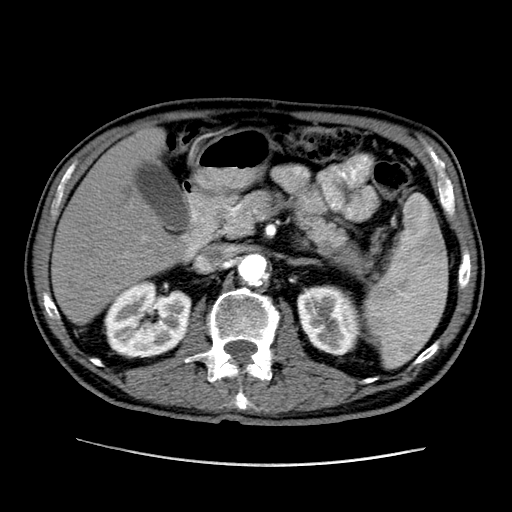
Picture 1: Axial slice of a CT, soft-tissue window (W 300, L 70).
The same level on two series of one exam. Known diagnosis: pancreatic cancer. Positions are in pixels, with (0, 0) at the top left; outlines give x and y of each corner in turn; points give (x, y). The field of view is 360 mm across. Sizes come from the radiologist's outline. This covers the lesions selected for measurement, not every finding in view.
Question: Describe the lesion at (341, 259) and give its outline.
Answer: Pancreatic mass, 28 × 23 mm, about 45 HU; <outline>348 240 354 240 359 244 365 257 365 271 364 274 359 276 348 274 334 266 330 260 330 255 332 250</outline>.
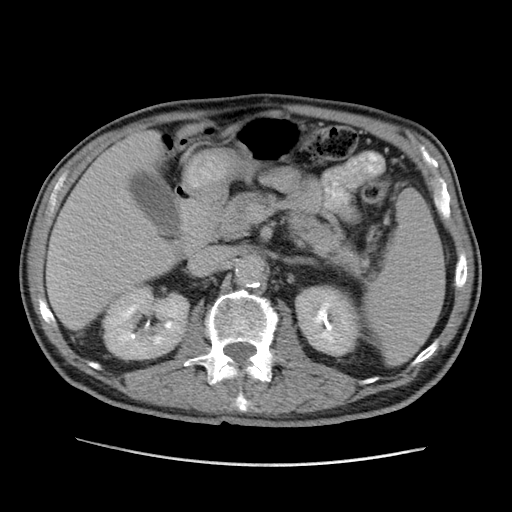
Picture 2: Contrast-enhanced CT (delayed phase), axial slice, soft-tissue window (W 350, L 50).
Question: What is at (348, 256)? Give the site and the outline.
Answer: Pancreatic mass, 25 mm in long axis, about 65 HU; <outline>339 246 349 246 355 255 360 257 361 273 360 276 353 275 347 268 332 260 331 257</outline>.
Mean attenuation of the pancreatic mass: 45 HU on picture 1 and 65 HU on picture 2 (delayed phase).